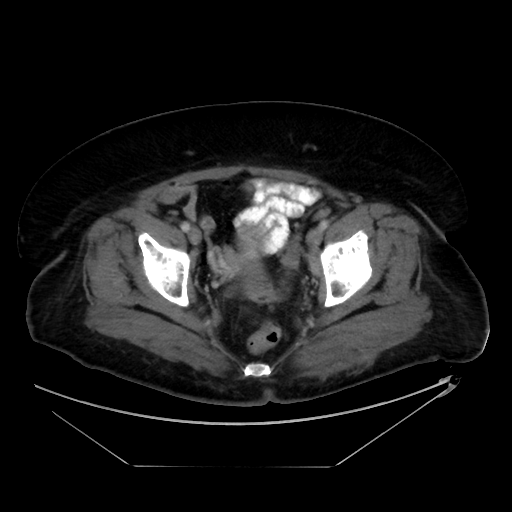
Axial slice of a contrast-enhanced CT, soft-tissue window (W 450, L 110).
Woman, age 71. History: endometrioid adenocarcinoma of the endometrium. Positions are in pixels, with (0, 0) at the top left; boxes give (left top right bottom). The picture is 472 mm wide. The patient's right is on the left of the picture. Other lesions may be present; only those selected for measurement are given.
- Pelvic lymph node: 18 × 9 mm; box (309 261 321 278)